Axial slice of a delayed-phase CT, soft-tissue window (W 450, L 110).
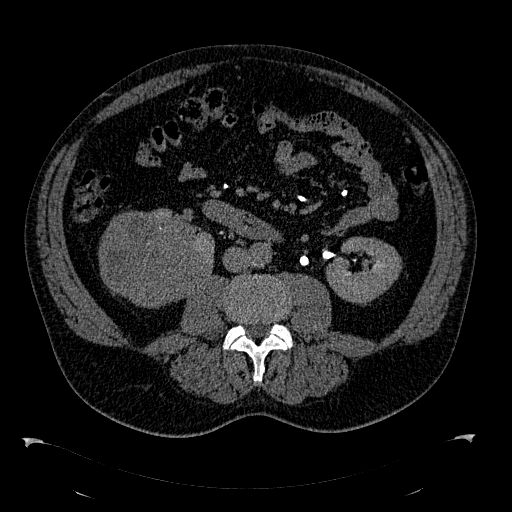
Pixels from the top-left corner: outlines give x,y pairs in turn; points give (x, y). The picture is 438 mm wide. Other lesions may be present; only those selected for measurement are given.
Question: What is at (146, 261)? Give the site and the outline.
Answer: Tumor in the right kidney, 101 × 79 mm, mean 50 HU; outline (126,210,176,217,197,228,194,248,209,259,212,267,210,277,200,290,172,302,155,306,132,303,111,291,101,275,98,245,101,235,113,216).
The tumor in the right kidney proved to be clear cell RCC.